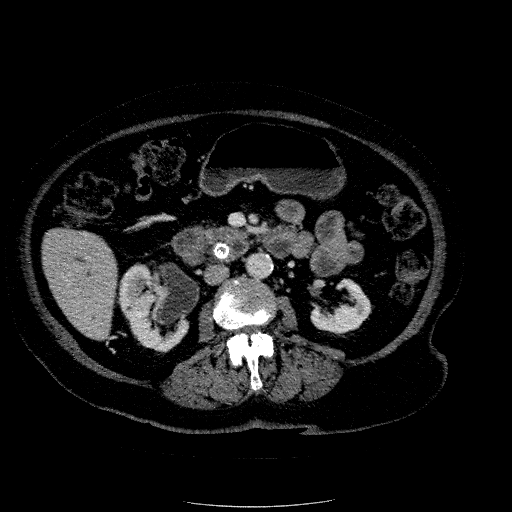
Contrast-enhanced CT, axial slice, soft-tissue window (W 300, L 70).
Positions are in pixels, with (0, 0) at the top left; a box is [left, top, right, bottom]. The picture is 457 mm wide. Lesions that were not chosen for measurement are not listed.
- Mass in the head of the pancreas: 21 mm in long axis; box [228, 237, 248, 257]
The mass in the head of the pancreas proved to be pancreatic ductal adenocarcinoma.